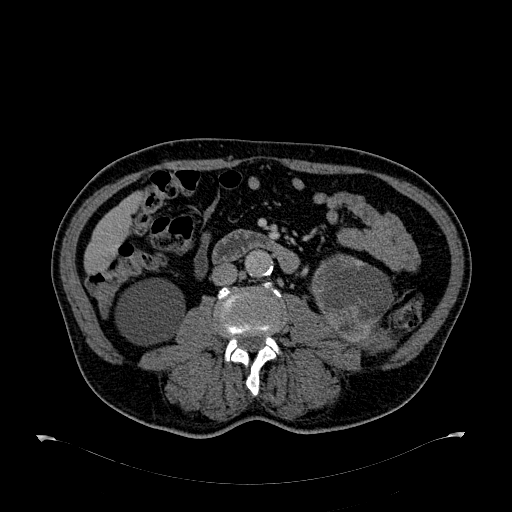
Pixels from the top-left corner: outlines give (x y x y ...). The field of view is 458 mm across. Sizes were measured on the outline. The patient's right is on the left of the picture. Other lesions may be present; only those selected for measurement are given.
Selected for measurement:
- Tumor in the left kidney: 8.7 × 6.5 cm; outline (348 255 377 268 389 282 392 295 390 309 380 320 378 339 372 344 361 345 344 335 325 317 313 296 311 274 331 256)
Tissue diagnosis of the tumor in the left kidney: clear cell renal cell carcinoma.
Axial slice of a contrast-enhanced CT (venous phase), soft-tissue window (W 400, L 90), mean of 3 thin slices.